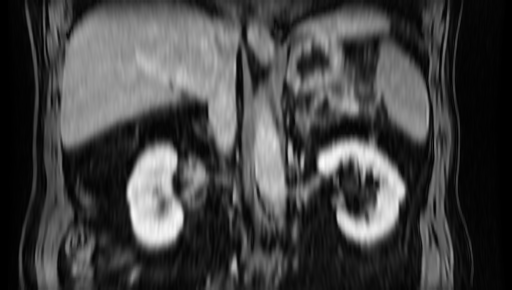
Coronal reformat of a post-contrast T1-weighted MRI.
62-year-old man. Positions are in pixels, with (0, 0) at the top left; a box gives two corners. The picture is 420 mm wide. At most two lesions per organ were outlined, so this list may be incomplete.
- Pancreatic mass: 20 × 16 mm; box x1=355 y1=89 x2=376 y2=104